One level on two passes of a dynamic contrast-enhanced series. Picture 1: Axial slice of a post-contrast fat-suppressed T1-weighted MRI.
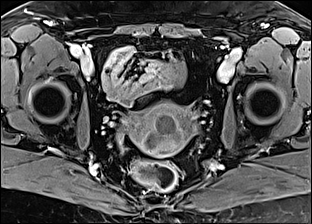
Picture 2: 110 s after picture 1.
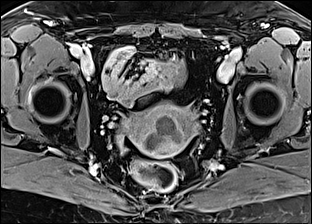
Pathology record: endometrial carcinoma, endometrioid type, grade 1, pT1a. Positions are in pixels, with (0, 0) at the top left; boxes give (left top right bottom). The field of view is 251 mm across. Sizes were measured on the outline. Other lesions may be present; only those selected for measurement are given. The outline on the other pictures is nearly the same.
- Uterus (wall and tumor together): 55 mm in long axis; box (127 104 194 158)